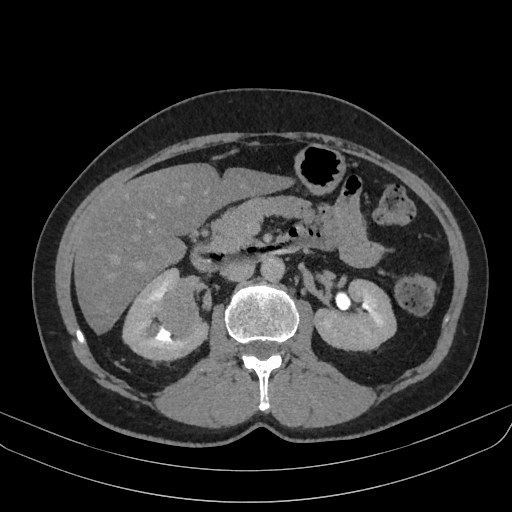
Picture 1: Delayed-phase CT, axial slice, soft-tissue window (W 400, L 50).
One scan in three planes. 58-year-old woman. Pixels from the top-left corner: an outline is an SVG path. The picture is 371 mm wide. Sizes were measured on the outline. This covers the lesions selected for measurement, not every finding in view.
The picture shows a mass in the right kidney (no. 1), 41 mm in long axis, averaging 65 HU; outline M181 279L191 285L198 311V322L192 332L179 335L171 333L162 325L158 318L157 308L165 288L174 281Z.
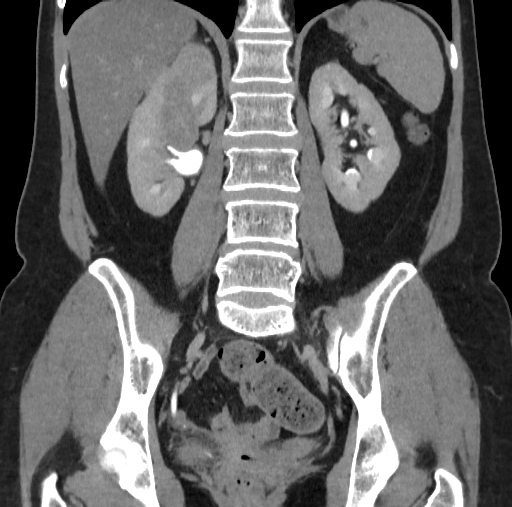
Picture 2: Coronal reformat of a delayed-phase CT, soft-tissue window (W 400, L 50).
A mass in the right kidney (no. 1) is seen (52 × 34 mm, averaging 60 HU); outline M163 83H172L192 91L191 97L199 114L194 122L198 129L197 138L188 150H177L166 143L153 121L164 102Z. The picture shows a mass in the right kidney (no. 2), 37 mm in long axis, averaging 70 HU; outline M188 43H200L211 53L215 69V79L208 87H184L168 80L167 68L183 45Z.
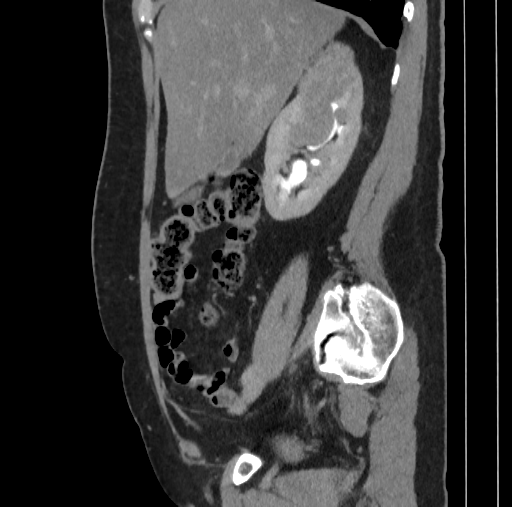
Picture 3: Sagittal reformat of a contrast-enhanced CT (delayed phase), soft-tissue window (W 400, L 50).
The picture shows a mass in the right kidney (no. 1), 48 mm in long axis, averaging 60 HU; outline M306 83H313L335 96L331 104L335 121L327 138L317 143L288 141L285 129L299 117Z. The picture shows a mass in the right kidney (no. 2), 38 × 32 mm, about 65 HU; outline M336 41L349 46L354 55L357 69L354 80L341 92H331L309 79V68L319 53L330 43Z.
Whole mass in the right kidney (no. 1): 41 × 30 mm across and 49 mm from top to bottom; volume about 26 mL.
Pathology of the mass in the right kidney (no. 2): clear cell renal cell carcinoma.